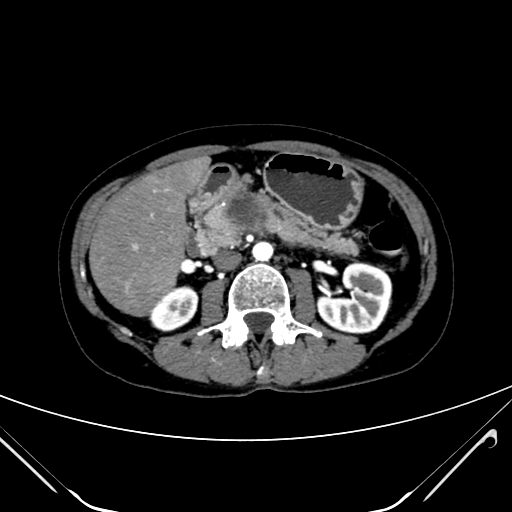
Picture 1: Axial slice of a contrast-enhanced CT, soft-tissue window (W 300, L 70).
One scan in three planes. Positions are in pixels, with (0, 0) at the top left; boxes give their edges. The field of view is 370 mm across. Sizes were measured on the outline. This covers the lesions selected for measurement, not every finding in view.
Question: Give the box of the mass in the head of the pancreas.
Answer: Box (left=222, top=192, right=270, bottom=232), 3.7 × 3.1 cm.
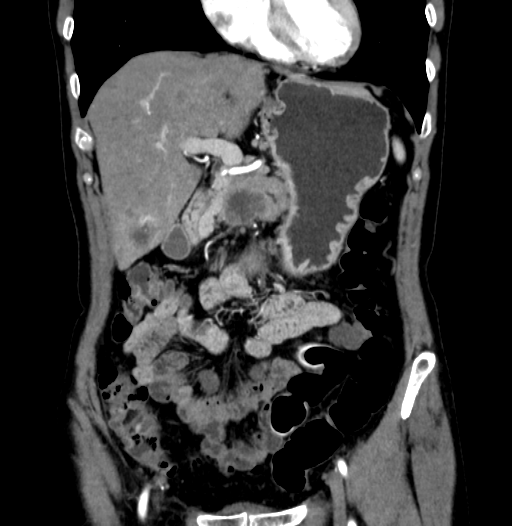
Picture 2: Contrast-enhanced CT, coronal reformat, soft-tissue window (W 300, L 70).
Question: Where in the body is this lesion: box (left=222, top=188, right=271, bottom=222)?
Answer: Mass in the head of the pancreas, 4.0 × 3.0 cm.
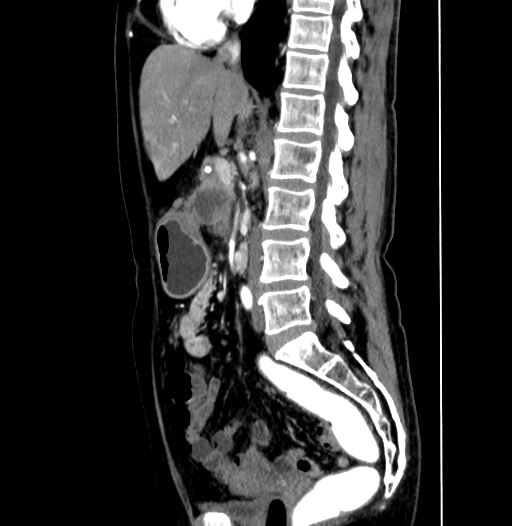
Picture 3: Sagittal reformat of a contrast-enhanced CT, soft-tissue window.
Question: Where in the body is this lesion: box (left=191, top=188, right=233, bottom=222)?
Answer: Mass in the head of the pancreas, 3.2 × 3.1 cm.
In three dimensions the mass in the head of the pancreas is 3.7 × 3.1 cm across and 2.5 cm from top to bottom, with a volume near 15 mL.
Pathology of the mass in the head of the pancreas: pancreatic ductal adenocarcinoma.